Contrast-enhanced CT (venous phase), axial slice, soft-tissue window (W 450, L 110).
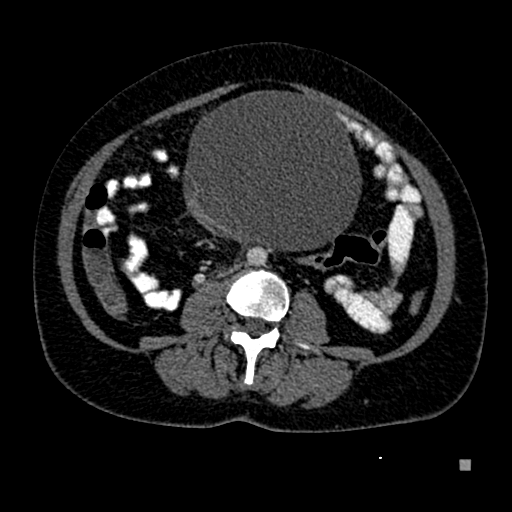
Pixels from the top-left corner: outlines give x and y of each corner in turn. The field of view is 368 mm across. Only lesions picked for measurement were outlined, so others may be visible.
The picture shows the uterus with the tumor inside it, 12.9 × 11.7 cm, mean 20 HU; <outline>261 91 281 91 306 96 330 110 347 136 359 173 360 193 355 210 345 228 318 246 288 249 220 236 203 226 190 210 184 193 183 180 194 131 202 119 214 109 237 97</outline>.
Pathology of the tumor in the uterus: endometrial carcinoma, endometrioid type.